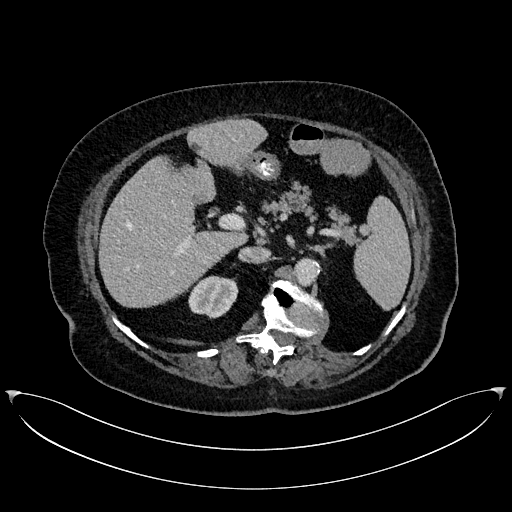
Axial slice of a contrast-enhanced CT (venous phase), soft-tissue window (W 360, L 60).
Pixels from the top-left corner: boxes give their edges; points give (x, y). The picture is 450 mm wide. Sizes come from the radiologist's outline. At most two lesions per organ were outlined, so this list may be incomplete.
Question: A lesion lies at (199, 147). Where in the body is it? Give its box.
Answer: Lesion in the liver, 1.2 × 0.7 cm, about 10 HU; box (left=189, top=141, right=200, bottom=151).